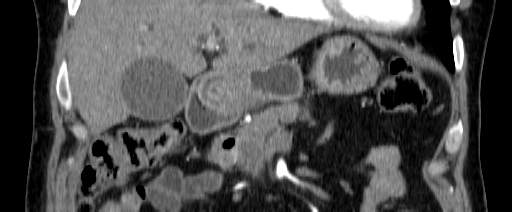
TECHNIQUE: Contrast-enhanced CT (arterial phase), coronal reformat, soft-tissue window (W 350, L 50).
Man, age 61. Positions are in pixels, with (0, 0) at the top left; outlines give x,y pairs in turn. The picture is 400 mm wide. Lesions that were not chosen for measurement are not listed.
FINDINGS: Pancreatic head mass: 4.0 × 3.2 cm, averaging 40 HU; outline (250,128,262,128,266,131,262,144,264,160,262,170,258,175,250,175,233,167,237,164,227,162,222,157,223,153,235,152,239,136,247,134).
IMPRESSION: Tissue diagnosis of the pancreatic head mass: ductal adenocarcinoma of the pancreas.